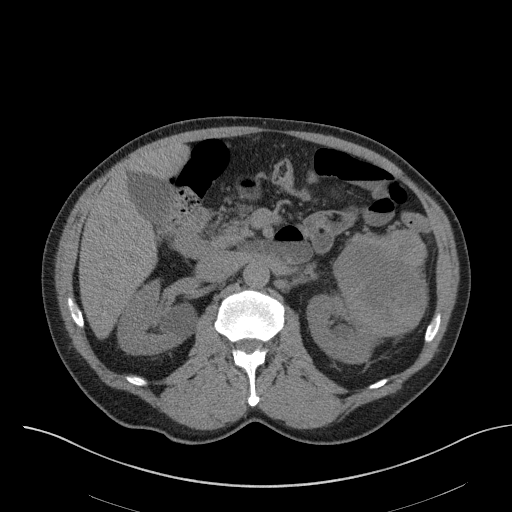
Picture 1: CT without IV contrast, axial slice, soft-tissue window (W 400, L 40).
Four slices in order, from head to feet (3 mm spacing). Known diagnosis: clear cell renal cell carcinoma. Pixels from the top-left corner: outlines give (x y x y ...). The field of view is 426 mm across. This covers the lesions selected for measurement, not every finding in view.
Measured lesion:
- Left renal mass: 92 × 79 mm, mean 30 HU; outline (396 230 407 230 420 237 424 243 425 253 420 269 426 291 425 304 417 323 410 330 381 336 360 326 351 317 336 280 334 265 356 235 382 235)
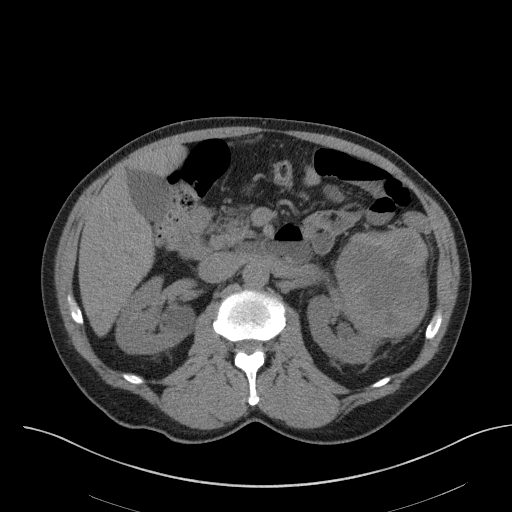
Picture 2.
- Left renal mass: 94 × 82 mm, mean 25 HU; outline (404 228 420 236 425 243 426 254 422 271 428 293 427 301 421 318 411 331 393 337 380 337 359 327 350 318 336 280 335 265 343 248 355 235 364 232 389 232)
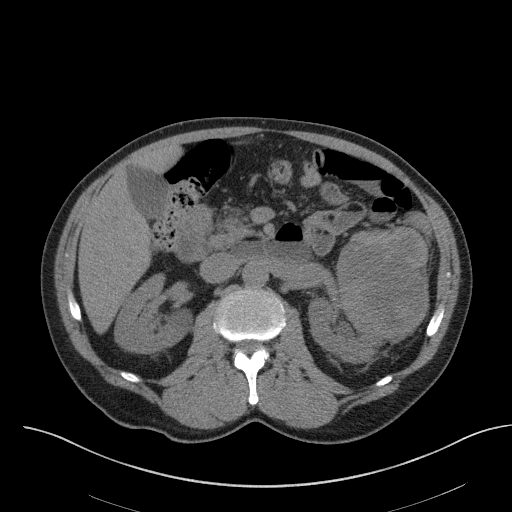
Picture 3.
- Left renal mass: 96 × 80 mm, averaging 25 HU; outline (406 227 419 233 426 245 424 273 427 307 411 333 388 339 374 337 357 328 345 311 336 279 337 260 355 234 368 230)
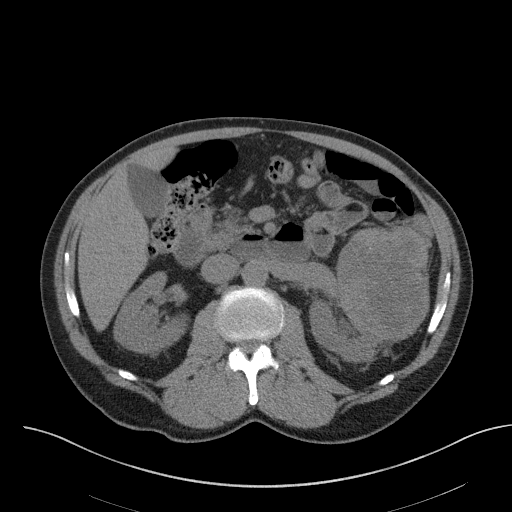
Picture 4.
- Left renal mass: 97 mm in long axis, mean 25 HU; outline (406 227 421 235 425 242 428 308 419 325 409 335 381 340 356 329 345 314 337 284 338 257 352 235 362 230)